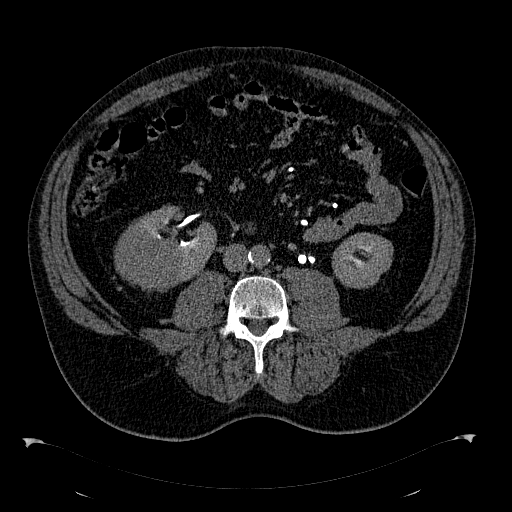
Picture 1: Axial slice of a contrast-enhanced CT (delayed phase), soft-tissue window (W 450, L 110).
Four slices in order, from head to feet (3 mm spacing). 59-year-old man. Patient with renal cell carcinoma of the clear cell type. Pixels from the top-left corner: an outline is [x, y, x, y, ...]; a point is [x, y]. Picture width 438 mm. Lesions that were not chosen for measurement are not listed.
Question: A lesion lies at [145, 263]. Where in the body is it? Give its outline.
Answer: Mass in the right kidney, 65 × 52 mm, averaging 60 HU; outline [143, 217, 154, 223, 158, 239, 175, 245, 185, 258, 185, 272, 179, 282, 163, 290, 147, 290, 123, 280, 114, 265, 114, 250, 120, 234].
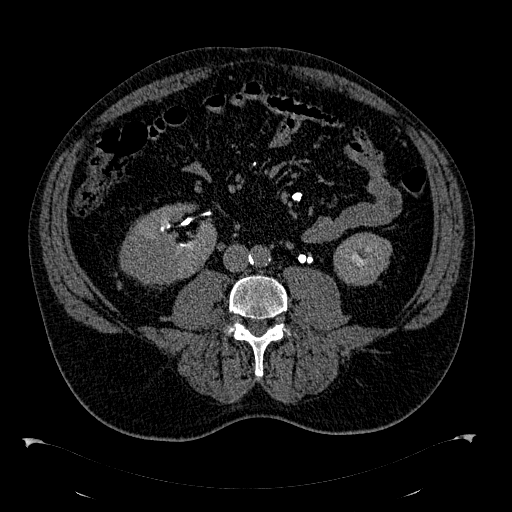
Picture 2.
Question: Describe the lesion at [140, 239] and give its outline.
Answer: Edge of the mass in the right kidney, 59 mm in long axis; outline [140, 221, 150, 221, 159, 234, 174, 243, 180, 253, 180, 272, 170, 283, 144, 284, 121, 268, 119, 254, 122, 242, 130, 228].
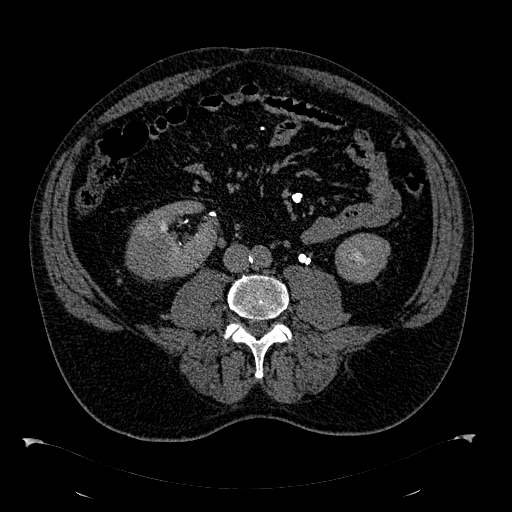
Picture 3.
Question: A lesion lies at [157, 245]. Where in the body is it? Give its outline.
Answer: Outer part of the mass in the right kidney, 50 mm in long axis; outline [141, 228, 148, 228, 154, 230, 171, 242, 175, 250, 177, 263, 174, 273, 169, 277, 159, 280, 150, 280, 138, 277, 129, 272, 126, 263, 125, 248, 129, 236, 133, 231].
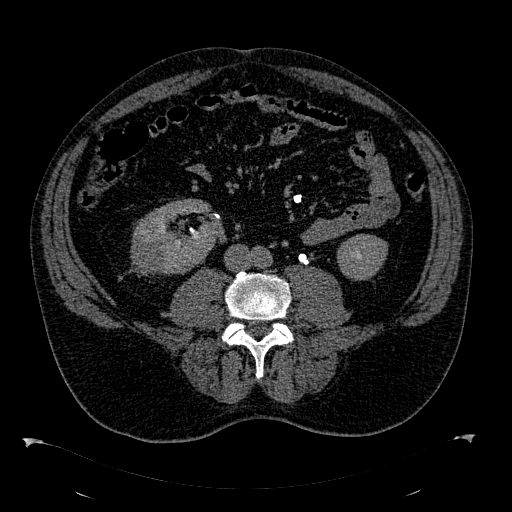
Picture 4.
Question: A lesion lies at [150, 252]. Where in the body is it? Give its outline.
Answer: Edge of the mass in the right kidney, 40 mm in long axis; outline [144, 233, 153, 233, 161, 236, 168, 243, 171, 251, 171, 262, 168, 269, 158, 274, 144, 274, 135, 270, 131, 263, 129, 252, 130, 243, 134, 237].